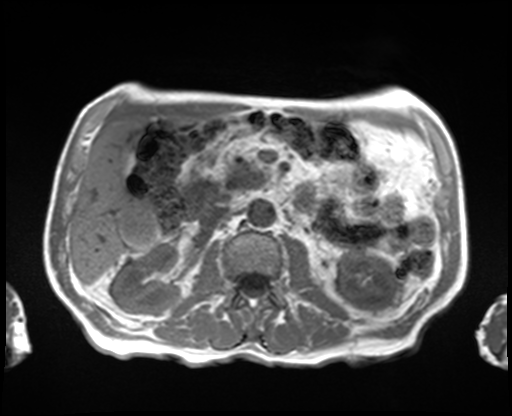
Picture 1: T1-weighted MRI, axial slice.
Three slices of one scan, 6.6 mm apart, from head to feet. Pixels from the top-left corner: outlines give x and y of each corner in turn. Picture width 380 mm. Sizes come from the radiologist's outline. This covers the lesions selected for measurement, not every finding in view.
FINDINGS: Mass in the head of the pancreas: 3.0 cm in long axis; <outline>244 162 248 162 252 168 260 168 264 171 267 178 267 184 266 188 262 190 237 190 228 187 227 183 228 174 230 169</outline>.
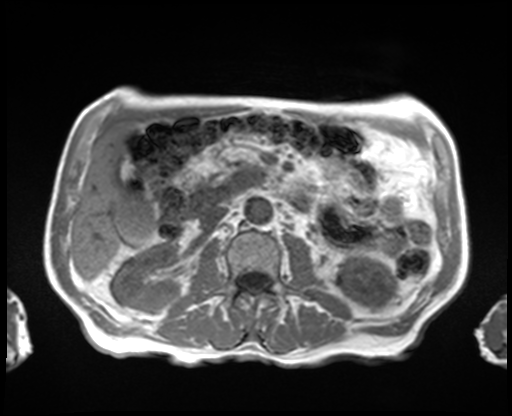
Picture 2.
FINDINGS: The picture shows a mass in the head of the pancreas, 2.8 × 1.9 cm; <outline>246 164 257 164 261 166 265 173 264 184 254 186 239 194 234 193 230 181 230 174 238 167</outline>.
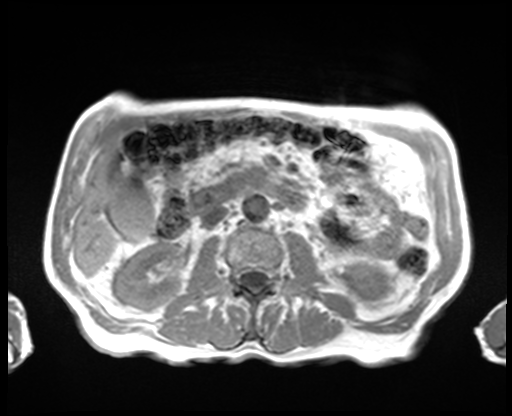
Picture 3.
FINDINGS: A mass in the head of the pancreas is seen (3.1 cm in long axis); <outline>255 167 261 167 266 175 266 178 260 187 244 191 237 198 231 196 227 187 227 181 229 176</outline>.
IMPRESSION: Pathology of the mass in the head of the pancreas: pancreatic ductal adenocarcinoma.